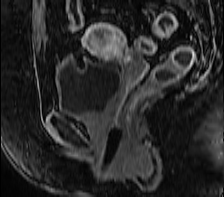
Sagittal reformat of a post-contrast fat-suppressed T1-weighted MRI.
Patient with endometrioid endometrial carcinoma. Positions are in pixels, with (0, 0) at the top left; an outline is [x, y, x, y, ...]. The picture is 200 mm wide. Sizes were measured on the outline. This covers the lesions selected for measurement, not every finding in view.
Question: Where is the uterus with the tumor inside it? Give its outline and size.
Answer: Outline [94, 22, 108, 22, 122, 30, 126, 36, 129, 53, 139, 56, 146, 67, 137, 80, 122, 80, 122, 68, 118, 63, 99, 59, 83, 46, 82, 36, 88, 25], 65 mm in long axis.